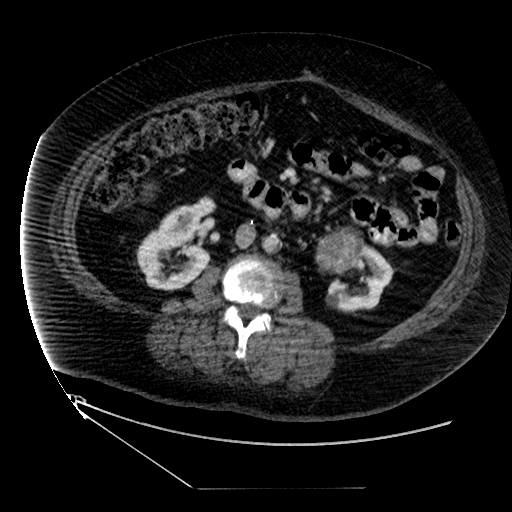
Contrast-enhanced CT, axial slice, soft-tissue window.
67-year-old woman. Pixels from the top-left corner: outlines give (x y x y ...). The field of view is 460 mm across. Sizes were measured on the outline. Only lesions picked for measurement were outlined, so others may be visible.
The picture shows a mass in the left kidney, 50 × 38 mm; outline (346 226 361 231 363 237 362 251 350 269 337 273 320 270 316 262 316 253 319 241 325 234).
Tissue diagnosis of the mass in the left kidney: clear cell RCC.